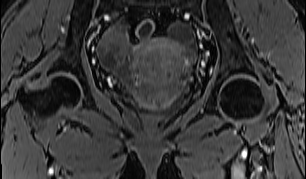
Coronal reformat of a post-contrast fat-suppressed T1-weighted MRI.
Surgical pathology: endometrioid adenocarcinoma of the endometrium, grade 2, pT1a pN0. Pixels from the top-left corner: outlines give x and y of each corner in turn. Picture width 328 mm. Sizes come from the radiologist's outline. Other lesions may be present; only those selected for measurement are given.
- Mass in the right ovary: 67 × 39 mm; <outline>117 22 127 26 130 44 125 62 133 78 127 83 121 83 111 71 103 68 94 47 109 26</outline>
- Endometrial mass: 68 × 39 mm; <outline>156 43 167 43 178 56 174 69 176 79 168 87 159 88 169 90 166 103 148 103 148 93 153 88 147 86 146 71 142 70 142 52 149 45</outline>
- Outer part of the mass in the left ovary: 32 × 23 mm; <outline>172 22 184 22 192 28 195 38 189 46 177 42 179 39 170 36 167 32</outline>